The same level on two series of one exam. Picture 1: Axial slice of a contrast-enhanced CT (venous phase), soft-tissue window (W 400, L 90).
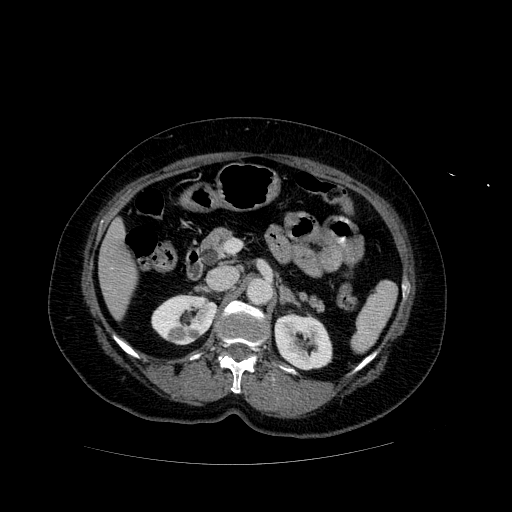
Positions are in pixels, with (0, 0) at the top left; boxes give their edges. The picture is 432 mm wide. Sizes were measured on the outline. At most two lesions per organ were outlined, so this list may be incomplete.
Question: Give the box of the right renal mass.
Answer: Box (left=167, top=326, right=186, bottom=341), 17 × 13 mm, averaging 85 HU.
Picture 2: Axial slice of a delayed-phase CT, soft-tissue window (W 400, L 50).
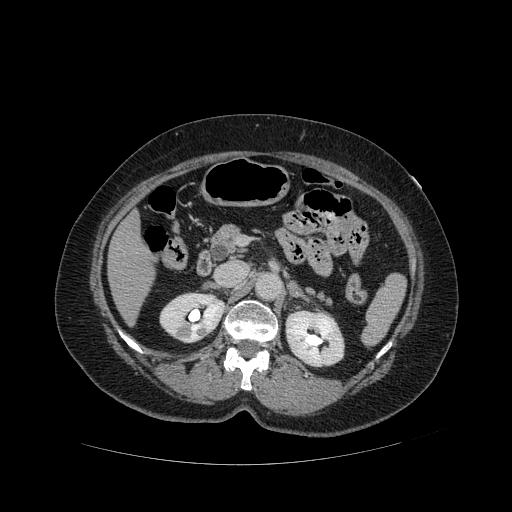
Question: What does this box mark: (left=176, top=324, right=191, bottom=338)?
Answer: Right renal mass, 14 × 12 mm, about 85 HU.
Mean attenuation of the right renal mass: 85 HU on picture 1 (venous phase) and 85 HU on picture 2 (delayed phase).
The right renal mass proved to be renal cell carcinoma of the clear cell type.